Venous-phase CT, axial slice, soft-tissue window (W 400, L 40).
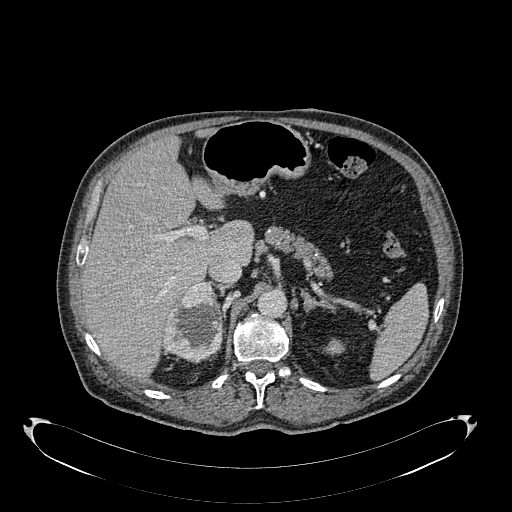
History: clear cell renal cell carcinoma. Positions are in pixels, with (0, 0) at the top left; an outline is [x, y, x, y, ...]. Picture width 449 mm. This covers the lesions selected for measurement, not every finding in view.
[{"finding": "tumor in the right kidney", "details": "70 × 52 mm, about 65 HU", "outline": "[197, 282, 205, 282, 212, 288, 221, 307, 221, 343, 208, 357, 188, 360, 166, 349, 164, 329, 169, 314, 190, 287]"}]